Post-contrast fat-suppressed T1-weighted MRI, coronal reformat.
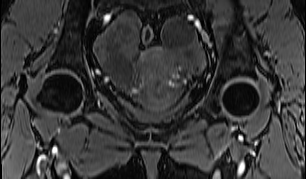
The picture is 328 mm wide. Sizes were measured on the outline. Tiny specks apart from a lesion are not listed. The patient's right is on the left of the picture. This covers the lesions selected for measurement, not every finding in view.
FINDINGS:
1. A right ovarian mass is seen (86 × 49 mm).
2. An endometrial mass (part 1 of 2) is seen (12 × 8 mm).
3. The picture shows an endometrial mass (part 2 of 2), 41 × 28 mm.
4. The picture shows a left ovarian mass, 67 × 37 mm.
IMPRESSION: Tissue diagnosis of the endometrial mass: endometrial carcinoma, endometrioid type.